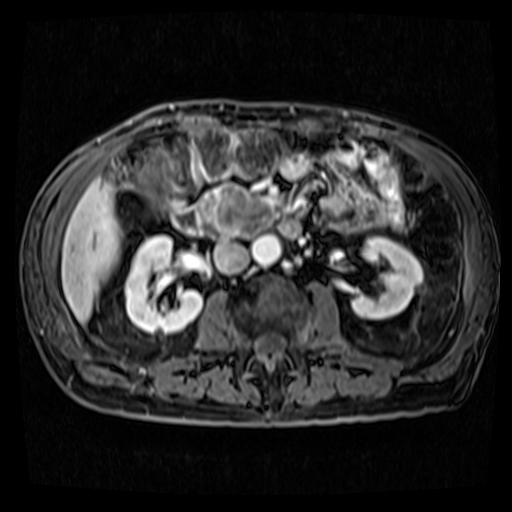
Picture 1: Axial slice of a post-contrast fat-suppressed T1-weighted MRI.
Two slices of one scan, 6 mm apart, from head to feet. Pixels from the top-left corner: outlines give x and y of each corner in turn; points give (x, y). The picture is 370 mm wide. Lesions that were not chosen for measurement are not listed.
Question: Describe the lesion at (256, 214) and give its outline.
Answer: Pancreatic mass, 4.8 cm in long axis; <outline>235 183 268 202 273 209 270 226 264 232 249 237 222 234 213 222 217 200 213 193 221 184</outline>.
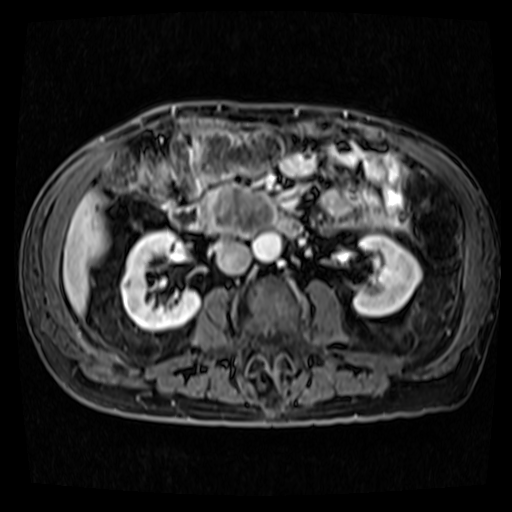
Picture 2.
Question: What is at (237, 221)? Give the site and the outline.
Answer: Pancreatic mass, 5.2 cm in long axis; <outline>224 184 241 185 270 196 276 206 277 218 273 224 245 238 213 227 207 210 209 195 215 188</outline>.